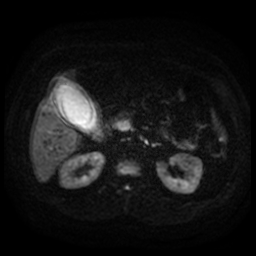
Picture 1: Diffusion-weighted MRI (b = 600), axial slice.
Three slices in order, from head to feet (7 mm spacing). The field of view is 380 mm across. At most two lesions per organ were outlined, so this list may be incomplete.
FINDINGS: A tumor in the head of the pancreas is seen (27 × 19 mm).
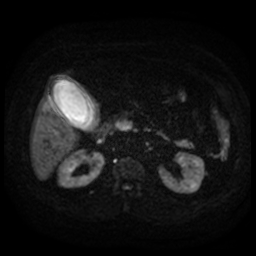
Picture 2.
FINDINGS: The picture shows a tumor in the head of the pancreas, 27 × 18 mm.
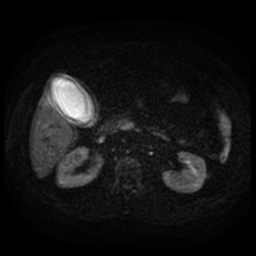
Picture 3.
FINDINGS: The picture shows a tumor in the head of the pancreas, 22 × 16 mm.
IMPRESSION: Pathology of the tumor in the head of the pancreas: ductal adenocarcinoma of the pancreas.